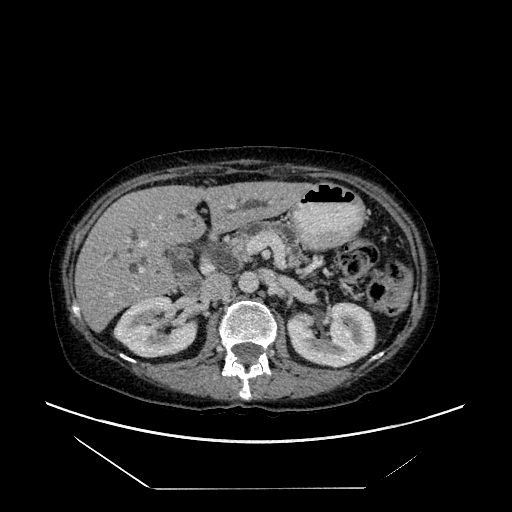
Picture 1: Contrast-enhanced CT (venous phase), axial slice, soft-tissue window (W 360, L 60).
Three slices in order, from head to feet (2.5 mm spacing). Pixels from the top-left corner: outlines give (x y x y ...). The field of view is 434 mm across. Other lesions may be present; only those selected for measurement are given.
- Tumor in the pancreas: 25 × 17 mm; outline (239 236 245 242 246 252 252 257 251 261 241 263 231 257 229 252 229 245 232 237)
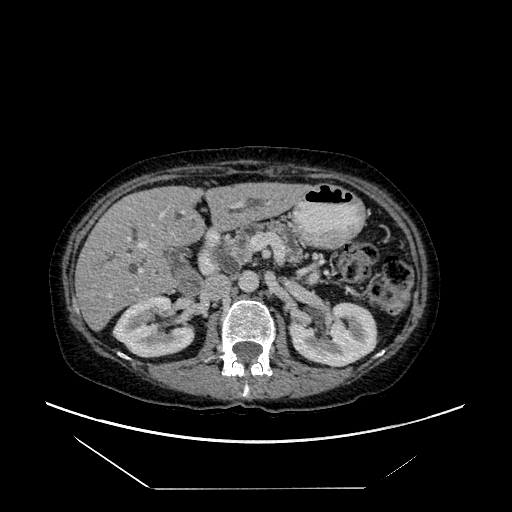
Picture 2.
- Tumor in the pancreas: 27 × 18 mm; outline (234 235 239 238 241 245 250 250 253 254 253 258 246 263 236 262 226 251 224 246 226 241)
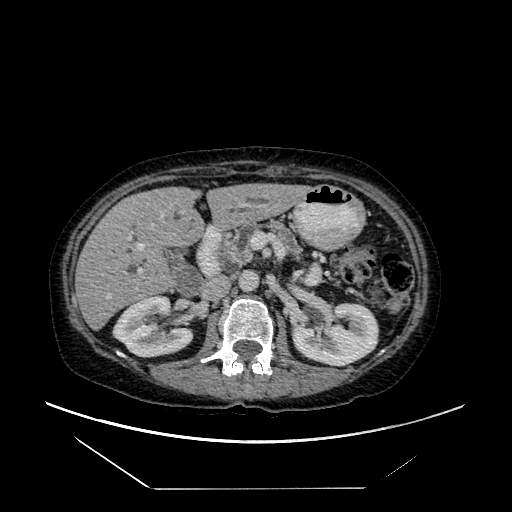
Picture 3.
- Tumor in the pancreas: 25 mm in long axis; outline (230 238 237 238 236 246 240 250 244 250 246 247 250 247 252 255 245 263 234 262 227 256 225 249 226 243)